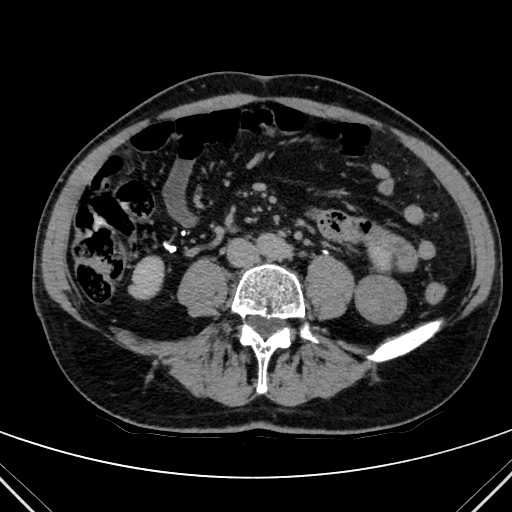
Picture 1: Delayed-phase CT, axial slice, soft-tissue window.
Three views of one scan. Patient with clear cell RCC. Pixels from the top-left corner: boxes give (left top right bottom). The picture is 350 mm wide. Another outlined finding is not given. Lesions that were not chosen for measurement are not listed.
[{"finding": "left renal mass", "details": "37 × 33 mm", "box": "(355 275 405 323)"}]
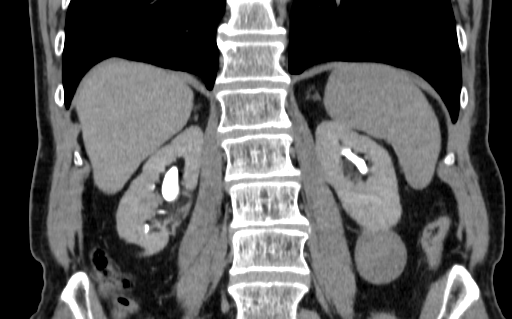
Picture 2: Coronal reformat of a delayed-phase CT, soft-tissue window (W 350, L 50).
[{"finding": "left renal mass", "details": "39 × 37 mm", "box": "(355 230 405 284)"}]
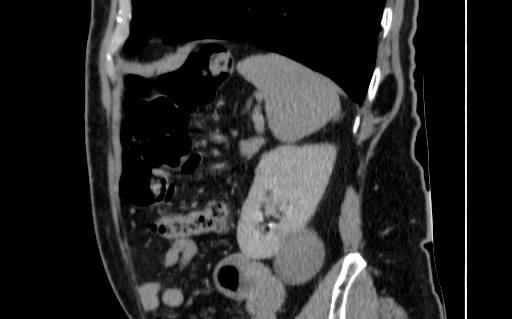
Picture 3: Sagittal reformat of a delayed-phase CT, soft-tissue window.
[{"finding": "left renal mass", "details": "43 mm in long axis", "box": "(273 228 324 284)"}]
Whole left renal mass: 37 × 33 mm across and 39 mm from top to bottom; volume about 25 mL. Pathologic stage pT1b, which fits its size.